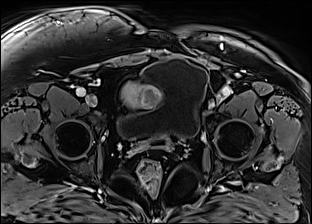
Axial slice of a post-contrast fat-suppressed T1-weighted MRI.
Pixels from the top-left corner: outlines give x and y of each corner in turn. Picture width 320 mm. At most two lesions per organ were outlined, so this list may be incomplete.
The edge of the uterus is seen (46 mm in long axis); <outline>130 80 138 80 141 83 157 87 162 91 163 95 158 105 153 108 131 109 121 102 119 93 125 82</outline>.